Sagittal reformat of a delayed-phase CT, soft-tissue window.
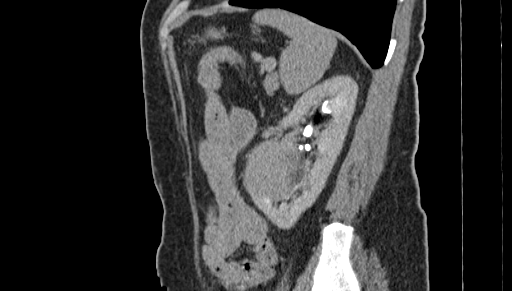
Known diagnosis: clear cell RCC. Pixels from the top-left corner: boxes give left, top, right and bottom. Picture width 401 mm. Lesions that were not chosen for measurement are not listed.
[{"finding": "left renal mass", "details": "4.7 cm in long axis", "box": "<box>243 140 300 199</box>"}]